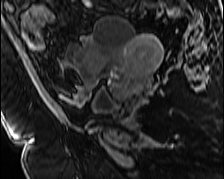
Sagittal reformat of a post-contrast fat-suppressed T1-weighted MRI.
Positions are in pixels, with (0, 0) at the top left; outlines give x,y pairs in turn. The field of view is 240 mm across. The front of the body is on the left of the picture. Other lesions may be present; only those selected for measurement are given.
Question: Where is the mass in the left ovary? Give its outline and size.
Answer: Outline (99,17,124,17,133,26,135,33,127,39,127,43,117,51,115,59,109,66,110,70,97,77,82,77,71,67,67,66,64,61,68,43,78,43,89,48,95,46,93,30,94,24), 84 mm in long axis.
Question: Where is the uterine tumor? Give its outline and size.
Answer: Outline (141,37,149,37,161,50,158,54,158,62,146,72,139,74,132,74,129,68,127,56,138,39), 44 × 32 mm.
The uterine tumor proved to be endometrioid endometrial carcinoma.